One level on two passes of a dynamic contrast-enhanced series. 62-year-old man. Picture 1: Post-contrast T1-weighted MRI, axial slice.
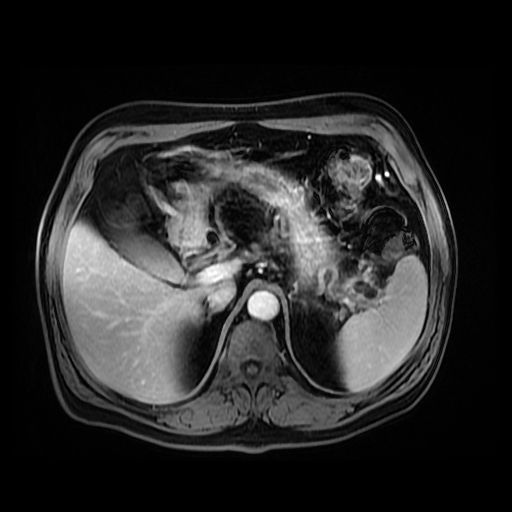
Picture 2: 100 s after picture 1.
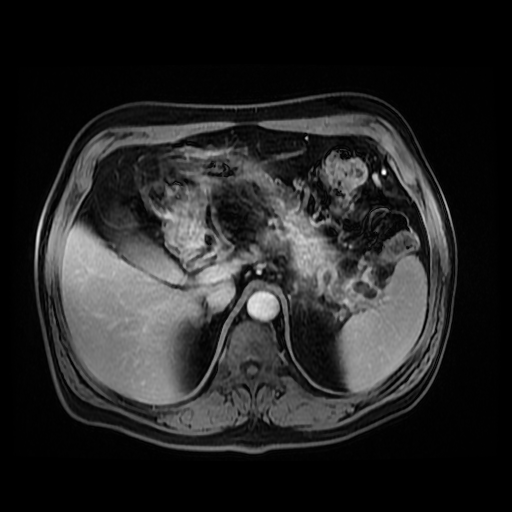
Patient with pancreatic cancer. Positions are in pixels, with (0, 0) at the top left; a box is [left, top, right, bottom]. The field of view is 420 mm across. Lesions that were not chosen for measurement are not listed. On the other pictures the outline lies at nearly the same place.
Mass in the pancreas: 21 × 10 mm; box [353, 280, 375, 296].